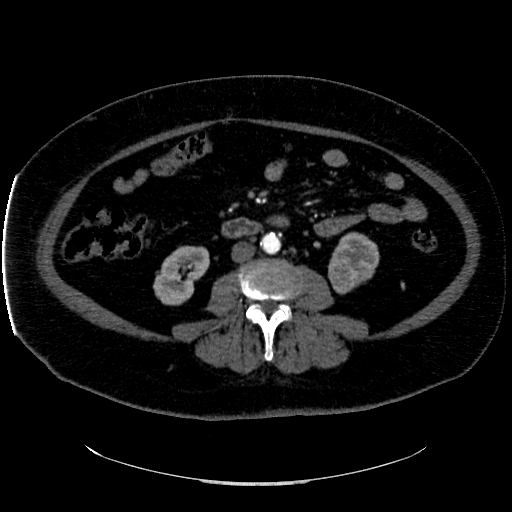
Axial slice of a contrast-enhanced CT (arterial phase), soft-tissue window, mean of 3 thin slices.
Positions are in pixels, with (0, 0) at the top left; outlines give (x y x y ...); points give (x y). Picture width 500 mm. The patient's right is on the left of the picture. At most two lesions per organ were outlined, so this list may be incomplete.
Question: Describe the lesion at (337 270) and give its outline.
Answer: Tumor in the left kidney, 3.8 × 2.7 cm; outline (335 256 341 256 346 259 355 270 355 283 353 288 347 292 340 292 335 290 329 279 329 262).
The tumor in the left kidney proved to be clear cell RCC.